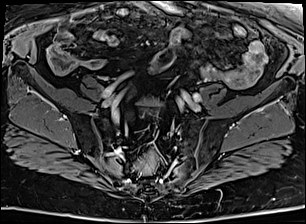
Post-contrast fat-suppressed T1-weighted MRI, axial slice.
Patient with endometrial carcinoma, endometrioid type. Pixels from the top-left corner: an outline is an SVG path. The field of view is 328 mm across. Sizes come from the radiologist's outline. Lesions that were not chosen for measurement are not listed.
Selected for measurement: Outer part of the lesion in the right ovary (part 1 of 2): 16 × 10 mm; outline M127 110H131L134 114V121L133 123H129L125 117V112Z. The picture shows the outer part of the lesion in the right ovary (part 2 of 2), 21 × 8 mm; outline M134 86L136 88V94L126 103V98L131 88Z.